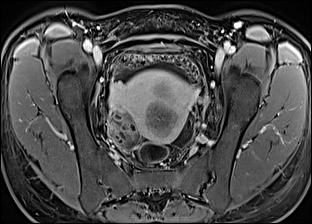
Oblique axial slice of a post-contrast fat-suppressed T1-weighted MRI.
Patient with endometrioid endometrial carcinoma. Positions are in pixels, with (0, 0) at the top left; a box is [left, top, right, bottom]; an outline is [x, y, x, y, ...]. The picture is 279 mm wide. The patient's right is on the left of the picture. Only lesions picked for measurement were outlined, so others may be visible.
Uterus with the tumor inside it: 6.9 × 6.1 cm; outline [150, 69, 175, 75, 193, 92, 186, 120, 179, 134, 167, 143, 157, 142, 141, 135, 123, 99, 125, 83, 135, 75]. Outer part of the left iliac lymph node: 0.8 × 0.7 cm; box [198, 97, 206, 104].